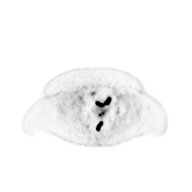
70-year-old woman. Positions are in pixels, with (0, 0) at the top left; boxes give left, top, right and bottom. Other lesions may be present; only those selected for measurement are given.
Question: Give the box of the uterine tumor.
Answer: <box>99 111 104 116</box>, mean SUV about 4.
PET, axial slice, inverted gray scale from SUV 0 to 5.